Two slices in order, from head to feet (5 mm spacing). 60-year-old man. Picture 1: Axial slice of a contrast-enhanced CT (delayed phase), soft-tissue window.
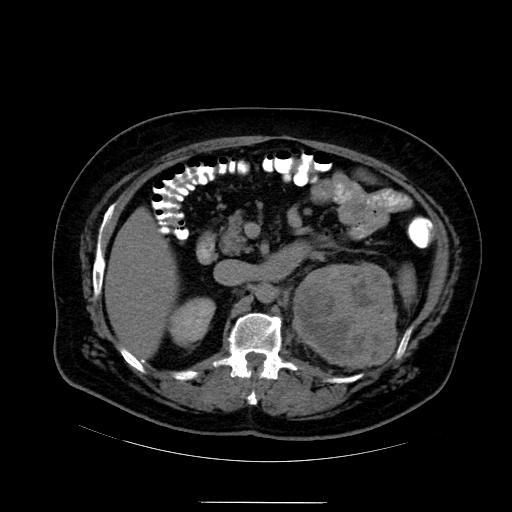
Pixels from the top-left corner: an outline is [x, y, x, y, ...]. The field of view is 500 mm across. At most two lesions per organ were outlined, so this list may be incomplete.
FINDINGS:
1. A venous tumor thrombus is seen (57 × 26 mm); outline [295, 241, 304, 242, 309, 247, 309, 257, 286, 276, 273, 280, 261, 277, 258, 274, 259, 266, 281, 248].
2. A mass in the left kidney is seen (113 × 104 mm); outline [362, 263, 376, 265, 387, 273, 390, 282, 396, 317, 395, 346, 386, 360, 375, 365, 333, 363, 312, 350, 296, 332, 293, 320, 295, 293, 308, 274, 322, 267].
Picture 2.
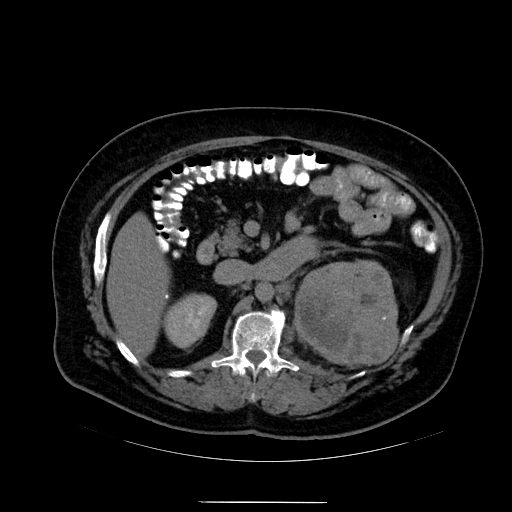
FINDINGS:
1. Venous tumor thrombus: 76 mm in long axis; outline [299, 233, 310, 235, 319, 245, 316, 257, 303, 263, 284, 280, 251, 279, 248, 276, 251, 265].
2. A mass in the left kidney is seen (114 × 103 mm); outline [357, 261, 369, 263, 387, 274, 396, 301, 397, 341, 392, 353, 383, 361, 373, 364, 334, 362, 317, 352, 300, 336, 294, 321, 295, 301, 301, 282, 315, 269, 334, 263].
IMPRESSION: Pathology of the mass in the left kidney: renal cell carcinoma of the clear cell type.